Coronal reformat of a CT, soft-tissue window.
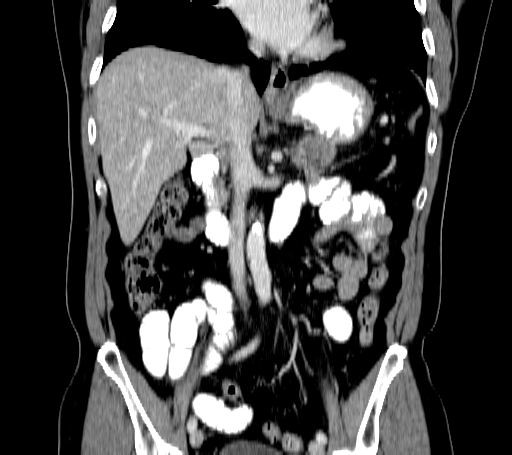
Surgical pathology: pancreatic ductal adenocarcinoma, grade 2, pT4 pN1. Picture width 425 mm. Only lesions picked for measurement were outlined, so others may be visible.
FINDINGS: A mass in the pancreas is seen (3.8 cm in long axis).